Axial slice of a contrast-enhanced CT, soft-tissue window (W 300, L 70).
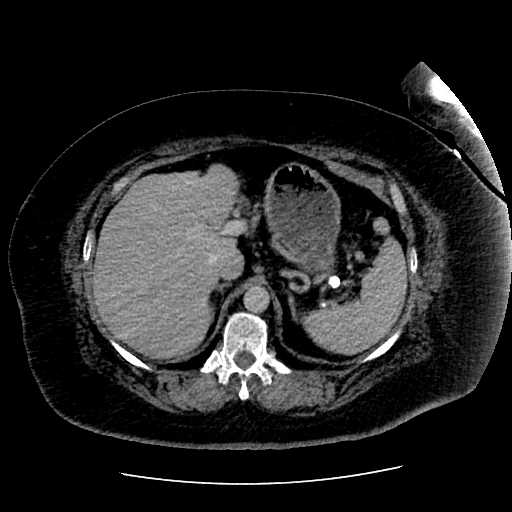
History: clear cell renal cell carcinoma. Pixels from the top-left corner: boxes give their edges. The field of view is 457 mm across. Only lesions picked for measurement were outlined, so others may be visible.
Right adrenal lesion: 20 × 13 mm, mean −50 HU; box (left=208, top=288, right=222, bottom=309).